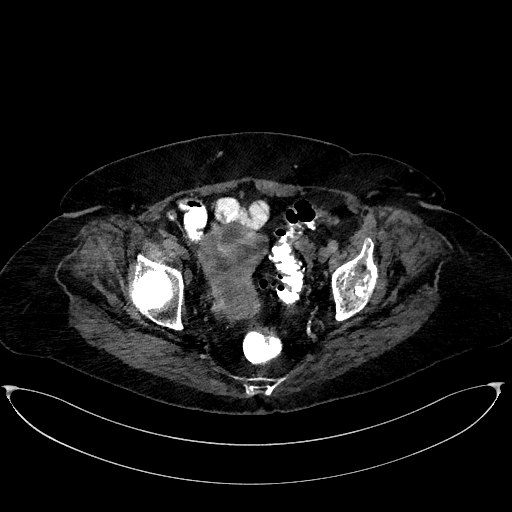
Venous-phase CT, axial slice, soft-tissue window (W 400, L 90).
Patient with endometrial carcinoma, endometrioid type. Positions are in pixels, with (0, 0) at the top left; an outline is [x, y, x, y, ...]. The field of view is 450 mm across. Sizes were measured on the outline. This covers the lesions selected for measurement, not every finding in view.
[{"finding": "uterus (wall and tumor together)", "details": "85 × 63 mm, averaging 55 HU", "outline": "[229, 224, 241, 225, 266, 236, 268, 241, 267, 251, 255, 266, 250, 277, 259, 300, 259, 308, 249, 318, 234, 319, 222, 312, 200, 262, 199, 249, 204, 236, 215, 228]"}]